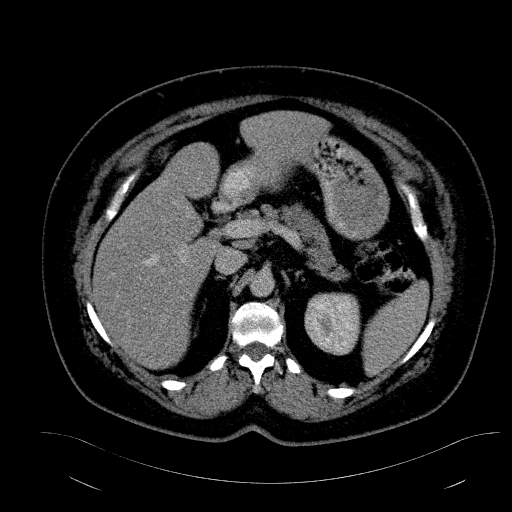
Picture 1: Axial slice of a CT, soft-tissue window (W 300, L 70).
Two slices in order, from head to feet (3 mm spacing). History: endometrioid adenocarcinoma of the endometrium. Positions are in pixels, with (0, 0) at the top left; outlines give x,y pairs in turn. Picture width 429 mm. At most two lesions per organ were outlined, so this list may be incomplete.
[{"finding": "perihepatic lymph node", "details": "2.1 × 0.8 cm, about 60 HU", "outline": "(255,239,254,246,244,249,235,247,231,243,235,240)"}]
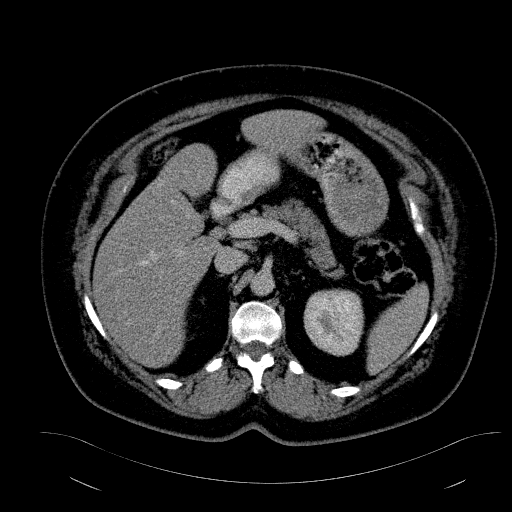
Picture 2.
[{"finding": "outer part of the perihepatic lymph node", "details": "0.6 cm in short axis", "outline": "(256,240,258,241,248,244,242,247,236,246,233,243,233,241)"}]